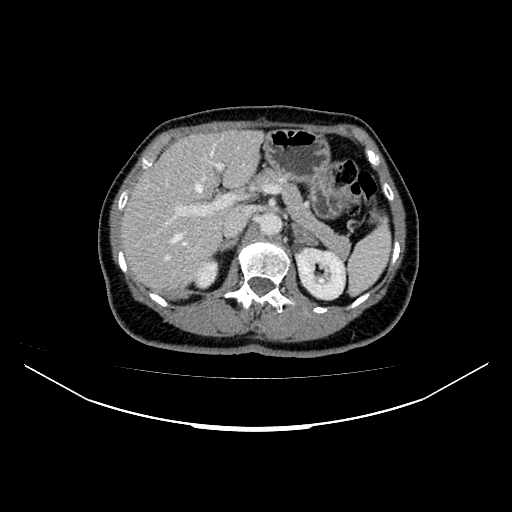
TECHNIQUE: Venous-phase CT, axial slice, soft-tissue window (W 350, L 50), mean of 3 thin slices.
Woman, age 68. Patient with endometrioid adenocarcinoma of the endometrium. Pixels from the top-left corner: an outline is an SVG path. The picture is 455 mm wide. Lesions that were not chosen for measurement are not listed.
FINDINGS:
1. Right adrenal gland: 2.0 × 0.8 cm; outline M234 237L238 238V241L234 247L223 252L219 251V246L222 243Z.
2. A retroperitoneal lymph node is seen (3.1 × 1.2 cm); outline M293 222L311 233L316 239L317 245H310L299 242L294 236L290 224Z.